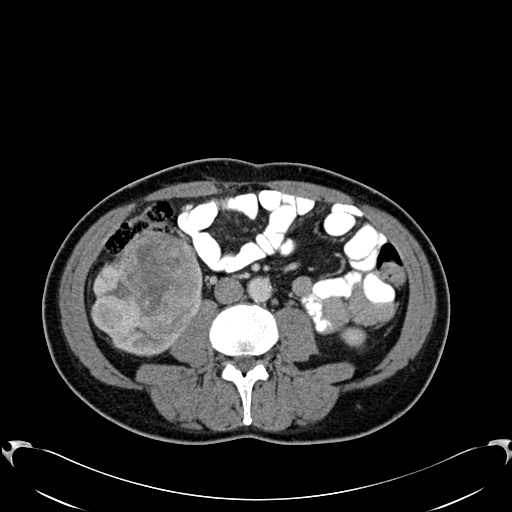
Picture 1: Axial slice of a CT, soft-tissue window (W 350, L 50). 395 mm wide.
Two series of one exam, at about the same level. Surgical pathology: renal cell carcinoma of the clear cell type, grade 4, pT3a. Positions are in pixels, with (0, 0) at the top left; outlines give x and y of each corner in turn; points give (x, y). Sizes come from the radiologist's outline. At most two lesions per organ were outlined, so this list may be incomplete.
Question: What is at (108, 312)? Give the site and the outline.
Answer: Outlined region in the right kidney; <outline>104 296 115 296 124 302 127 309 128 317 127 325 124 330 119 332 111 332 101 328 94 322 92 317 92 307 99 298</outline>.
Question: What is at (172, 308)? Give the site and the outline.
Answer: Right renal mass, 86 × 58 mm, about 60 HU; <outline>145 230 166 233 188 245 194 253 201 278 201 298 195 315 180 333 166 338 148 334 139 323 122 270 125 246 134 235</outline>.
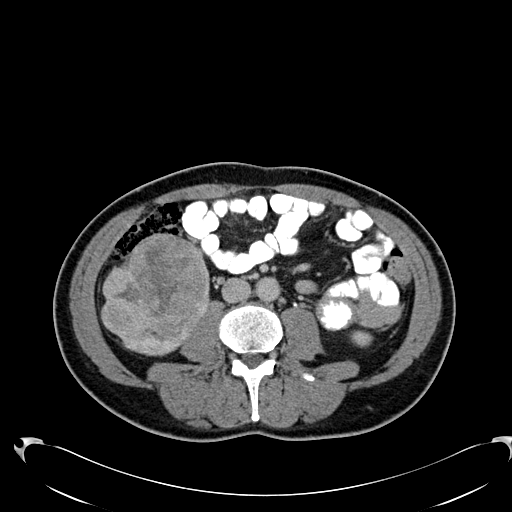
Picture 2: Axial slice of a contrast-enhanced CT (delayed phase), soft-tissue window (W 350, L 50), mean of 3 thin slices. 402 mm wide.
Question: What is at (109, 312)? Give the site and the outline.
Answer: Outlined region in the right kidney; <outline>117 298 135 304 142 312 145 320 143 329 132 334 121 334 109 330 102 319 102 310 105 302</outline>.
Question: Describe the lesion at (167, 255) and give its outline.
Answer: Right renal mass, 79 × 65 mm, mean 60 HU; <outline>157 236 169 236 188 242 198 254 205 275 202 304 183 319 176 331 166 336 147 327 142 309 124 293 132 254 138 246</outline>.
The right renal mass measures 60 HU on picture 1 and 60 HU on picture 2 (delayed phase).